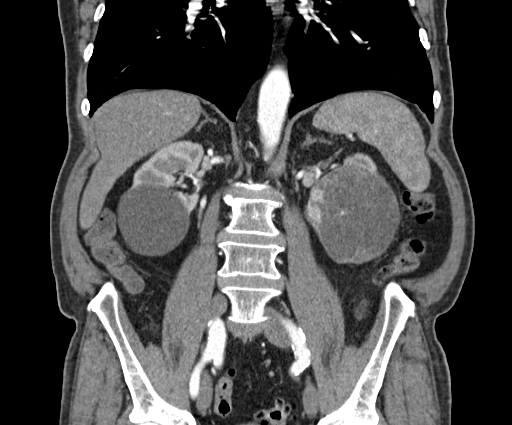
Arterial-phase CT, coronal reformat, soft-tissue window.
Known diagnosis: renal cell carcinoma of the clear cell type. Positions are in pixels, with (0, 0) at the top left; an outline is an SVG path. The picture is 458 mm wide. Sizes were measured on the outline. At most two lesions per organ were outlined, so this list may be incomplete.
- Mass in the left kidney: 91 × 81 mm; outline M342 164H355L378 174L393 192L399 211L397 231L382 253L360 263H341L332 260L308 215L310 192L315 182Z